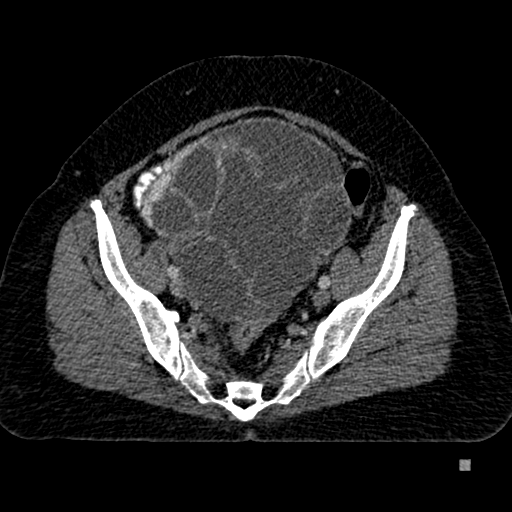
Picture 1: Axial slice of a venous-phase CT, soft-tissue window (W 450, L 110).
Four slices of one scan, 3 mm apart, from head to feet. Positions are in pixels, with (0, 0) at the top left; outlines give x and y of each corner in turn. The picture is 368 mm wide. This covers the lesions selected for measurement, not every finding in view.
[{"finding": "uterus with the tumor inside it", "details": "15.1 cm in long axis", "outline": "<outline>249 119 273 119 298 126 328 146 337 157 342 169 341 186 350 210 348 227 332 254 316 270 294 302 278 317 246 323 225 323 197 308 182 291 166 248 144 218 142 209 146 194 180 150 212 132</outline>"}]
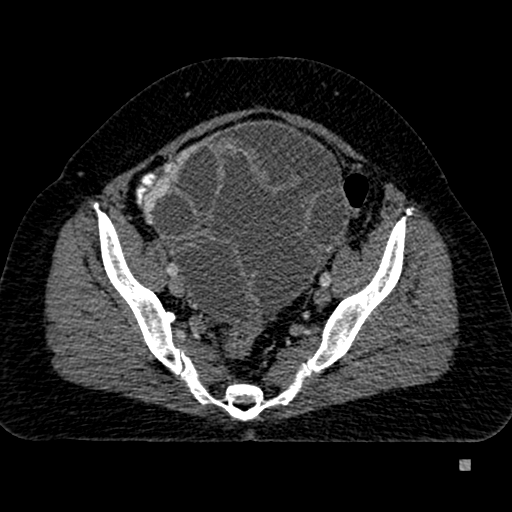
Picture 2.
[{"finding": "uterus with the tumor inside it", "details": "15.0 cm in long axis", "outline": "<outline>270 121 292 127 311 137 333 155 340 173 346 222 338 242 311 281 280 316 258 327 239 327 211 319 187 299 171 258 145 217 145 202 150 187 178 155 192 145 237 125</outline>"}]
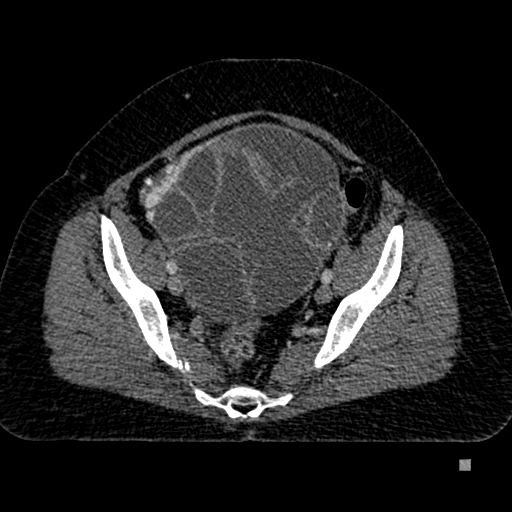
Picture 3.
[{"finding": "uterus with the tumor inside it", "details": "15.0 cm in long axis", "outline": "<outline>268 123 290 129 310 139 331 157 338 170 341 184 342 224 314 280 302 295 267 317 239 324 219 323 207 320 186 299 173 261 155 228 146 218 146 200 151 187 172 169 180 155 206 139 247 124</outline>"}]
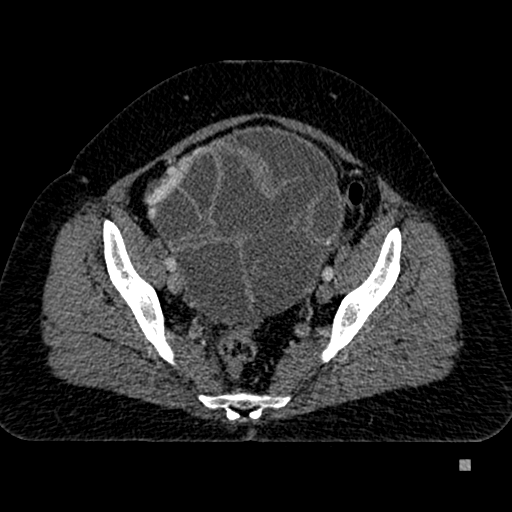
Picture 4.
[{"finding": "uterus with the tumor inside it", "details": "14.7 × 13.4 cm", "outline": "<outline>270 127 290 132 304 139 327 158 335 172 339 188 339 224 314 284 306 296 282 312 236 327 210 320 188 301 174 263 157 229 149 220 148 205 152 190 191 151 207 142 246 128</outline>"}]
Tissue diagnosis of the tumor in the uterus: endometrioid endometrial carcinoma.